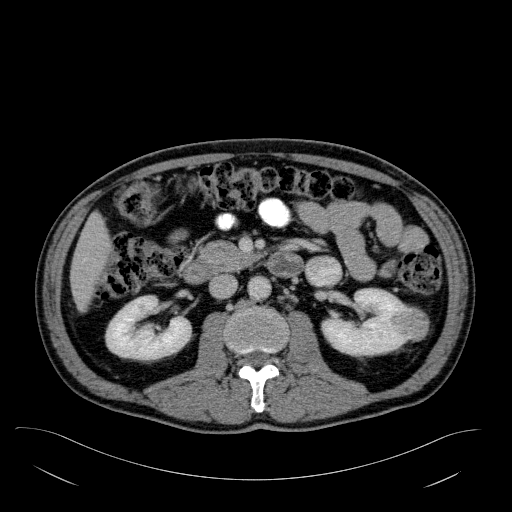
Picture 1: CT, axial slice, soft-tissue window.
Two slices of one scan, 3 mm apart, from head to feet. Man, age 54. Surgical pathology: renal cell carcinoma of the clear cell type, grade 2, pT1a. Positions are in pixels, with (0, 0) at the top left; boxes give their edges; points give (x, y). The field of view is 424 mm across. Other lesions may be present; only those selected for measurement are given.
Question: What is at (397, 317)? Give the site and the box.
Answer: Tumor in the left kidney, 3.6 × 2.6 cm; box (left=387, top=308, right=429, bottom=340).
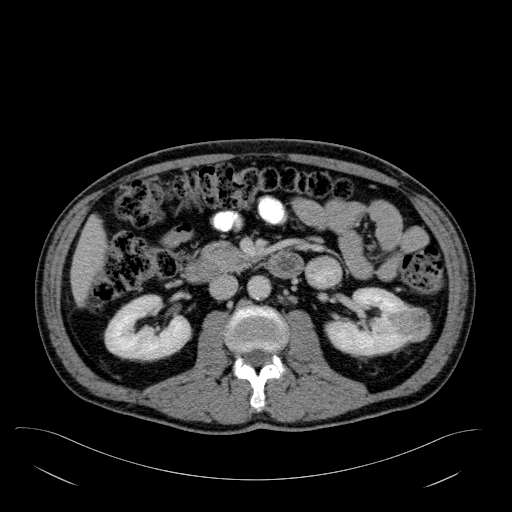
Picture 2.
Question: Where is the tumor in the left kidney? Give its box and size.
Answer: Box (left=387, top=308, right=430, bottom=340), 3.7 × 2.8 cm.